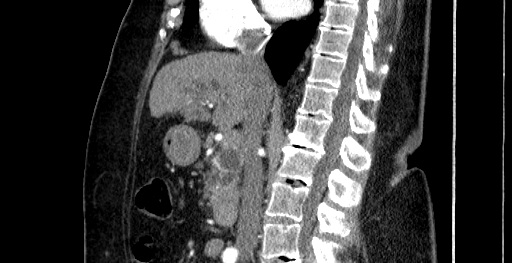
Contrast-enhanced CT, sagittal reformat, soft-tissue window (W 350, L 50).
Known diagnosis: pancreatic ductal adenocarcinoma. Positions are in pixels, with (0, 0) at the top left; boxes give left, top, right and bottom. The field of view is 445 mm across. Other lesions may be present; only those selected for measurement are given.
[{"finding": "mass in the head of the pancreas", "details": "26 mm in long axis", "box": "<box>209 191 238 207</box>"}]